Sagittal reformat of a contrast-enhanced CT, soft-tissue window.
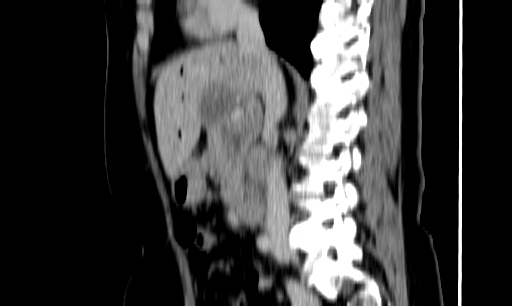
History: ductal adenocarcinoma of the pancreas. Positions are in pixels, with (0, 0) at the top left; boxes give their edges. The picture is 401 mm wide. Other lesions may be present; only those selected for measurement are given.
The picture shows a peripancreatic lymph node, 40 × 31 mm; box (left=196, top=80, right=237, bottom=129). Pancreatic lesion: 41 × 26 mm; box (left=216, top=119, right=248, bottom=171). A para-aortic lymph node is seen (31 × 17 mm); box (left=247, top=145, right=268, bottom=183).